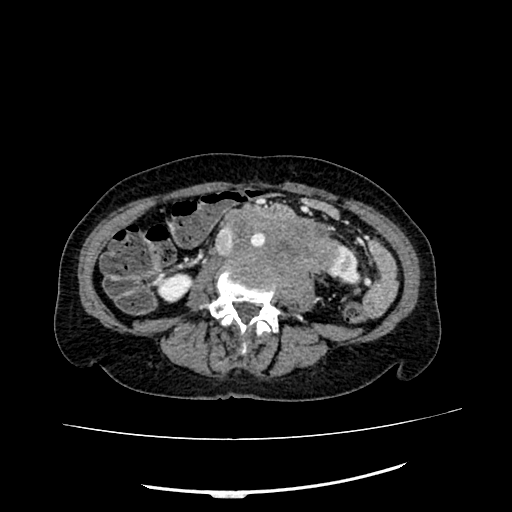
Picture 1: Contrast-enhanced CT, axial slice, soft-tissue window (W 360, L 60).
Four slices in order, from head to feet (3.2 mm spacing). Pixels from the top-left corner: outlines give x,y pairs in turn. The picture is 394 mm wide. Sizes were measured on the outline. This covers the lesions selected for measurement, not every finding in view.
- Retroperitoneal mass: 98 × 61 mm; outline (231,210,243,210,277,220,305,218,326,227,330,238,337,244,339,256,328,269,314,275,314,303,309,309,295,310,277,302,278,275,267,261,251,255,232,256,233,236,225,224,225,217)
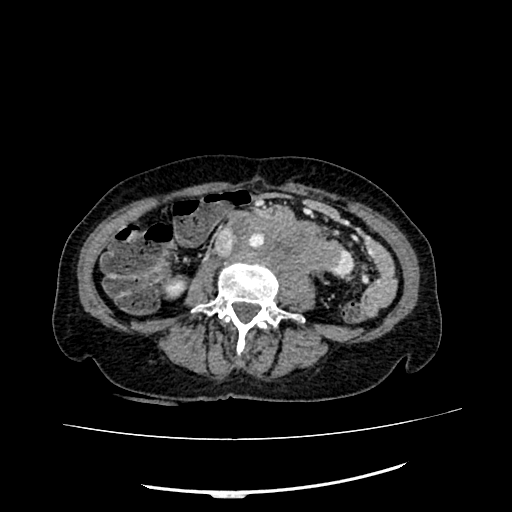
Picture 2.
- Retroperitoneal mass: 96 mm in long axis; outline (239,210,278,223,311,221,318,226,323,239,337,247,338,265,333,268,317,270,310,275,314,294,309,308,295,311,277,301,281,279,272,268,260,262,231,260,235,238,228,223,230,212)
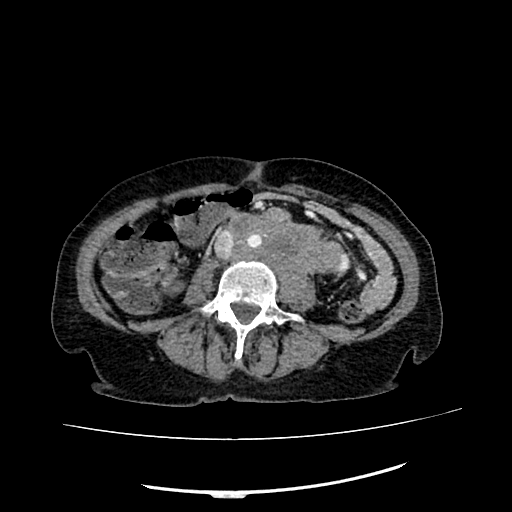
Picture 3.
- Retroperitoneal mass: 93 mm in long axis; outline (248,213,268,221,318,228,323,231,326,241,337,247,341,265,333,273,312,274,312,302,303,308,281,300,272,268,259,260,231,260,233,238,229,225,232,216)
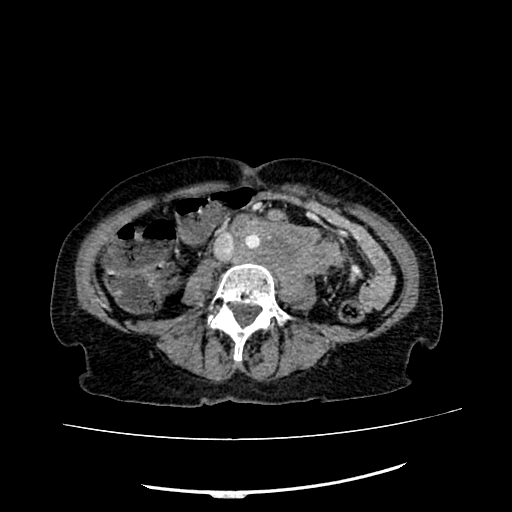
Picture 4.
- Retroperitoneal mass: 82 × 51 mm; outline (260,218,302,228,318,229,322,241,330,243,337,249,338,259,336,265,323,269,319,277,310,282,305,288,290,290,280,286,265,267,255,262,236,262,233,260,232,254,235,237,240,228,248,221)